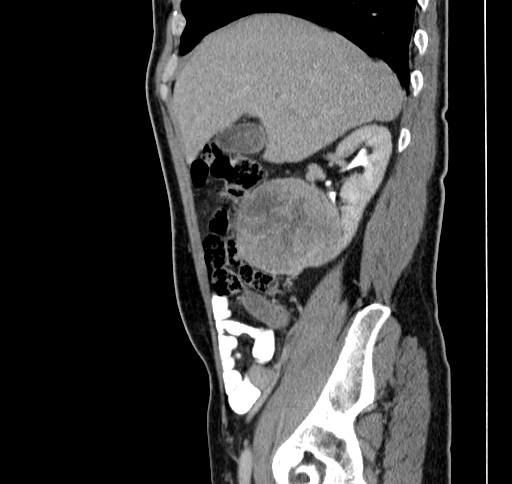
Sagittal reformat of a delayed-phase CT, soft-tissue window.
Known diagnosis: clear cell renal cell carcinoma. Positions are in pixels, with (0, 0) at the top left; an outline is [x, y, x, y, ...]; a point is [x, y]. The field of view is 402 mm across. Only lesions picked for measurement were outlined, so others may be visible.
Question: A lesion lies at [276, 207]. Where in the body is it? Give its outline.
Answer: Right renal mass, 83 mm in long axis; outline [276, 178, 295, 178, 322, 190, 326, 199, 335, 205, 339, 233, 335, 241, 323, 247, 320, 255, 298, 272, 289, 274, 272, 274, 250, 263, 239, 250, 237, 241, 237, 218, 243, 201, 257, 187].